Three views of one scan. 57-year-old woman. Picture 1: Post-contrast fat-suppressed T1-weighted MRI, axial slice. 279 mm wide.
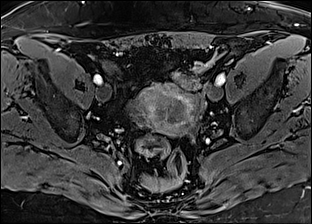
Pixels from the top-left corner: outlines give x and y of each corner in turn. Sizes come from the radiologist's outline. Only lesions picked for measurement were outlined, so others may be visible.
- Uterus (wall and tumor together): 7.3 × 4.8 cm; <outline>155 83 172 83 188 92 200 94 205 99 204 111 199 121 189 133 180 136 169 136 138 123 126 113 125 106 140 90</outline>
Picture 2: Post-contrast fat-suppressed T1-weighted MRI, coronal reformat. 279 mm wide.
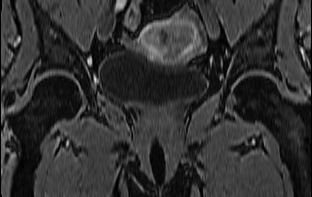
- Uterus (wall and tumor together): 7.3 cm in long axis; <outline>164 18 181 18 196 22 205 48 204 53 195 56 180 68 161 68 153 66 144 55 125 48 124 43 135 39 150 22</outline>
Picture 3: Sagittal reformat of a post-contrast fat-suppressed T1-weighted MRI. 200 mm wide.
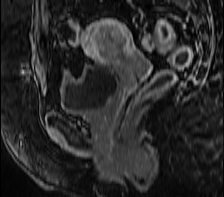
- Uterus (wall and tumor together): 6.9 × 4.3 cm; <outline>101 18 116 18 127 26 136 47 136 52 146 61 148 68 144 77 139 80 121 80 117 72 101 68 86 55 81 37 90 22</outline>
Whole uterus (wall and tumor together): 7.3 × 4.8 cm across and 5.6 cm from top to bottom; volume about 91 mL.
The tumor in the uterus proved to be endometrial carcinoma, endometrioid type.